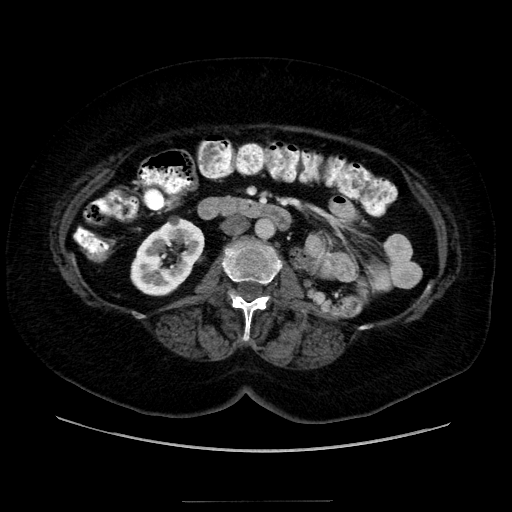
Picture 1: Axial slice of a CT, soft-tissue window (W 450, L 110).
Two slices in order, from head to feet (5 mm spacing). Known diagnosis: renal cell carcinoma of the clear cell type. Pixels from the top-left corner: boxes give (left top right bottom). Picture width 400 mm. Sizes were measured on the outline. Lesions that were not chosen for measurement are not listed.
Measured lesion: A lesion in the right kidney (no. 1) is seen (10 × 9 mm, mean 50 HU); box (168 215 179 225).
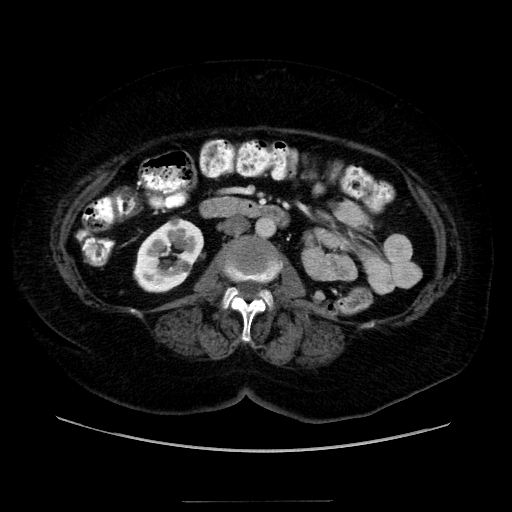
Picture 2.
The picture shows a lesion in the right kidney (no. 1), 8 × 7 mm; box (170 217 179 226). The picture shows a lesion in the right kidney (no. 2), 9 × 8 mm; box (181 261 190 271).